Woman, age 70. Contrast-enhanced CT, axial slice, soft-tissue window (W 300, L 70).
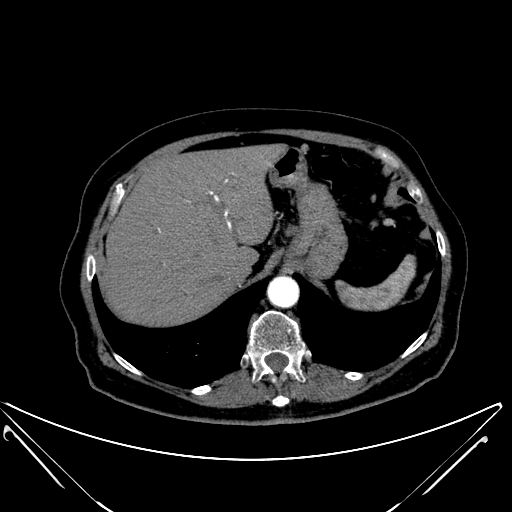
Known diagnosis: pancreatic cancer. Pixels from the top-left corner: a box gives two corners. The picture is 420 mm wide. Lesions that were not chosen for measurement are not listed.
Measured lesion: Perigastric lymph node: 1.2 × 1.0 cm, mean 30 HU; box x1=285 y1=224 x2=298 y2=235.